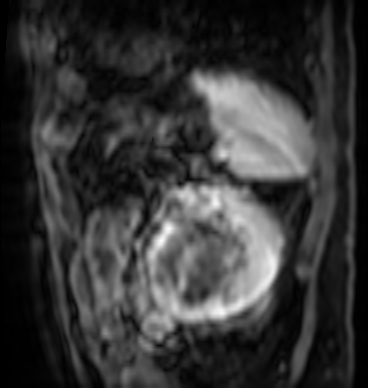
Sagittal reformat of a post-contrast fat-suppressed T1-weighted MRI.
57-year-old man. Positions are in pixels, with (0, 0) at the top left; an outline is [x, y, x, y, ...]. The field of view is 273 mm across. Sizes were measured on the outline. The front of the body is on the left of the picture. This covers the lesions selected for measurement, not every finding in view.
The picture shows a mass in the left kidney, 10.3 × 8.5 cm; outline [165, 190, 212, 190, 223, 201, 233, 202, 260, 211, 255, 224, 259, 231, 258, 237, 251, 245, 256, 256, 244, 293, 205, 322, 177, 322, 153, 293, 141, 258, 149, 245, 150, 235, 156, 228, 160, 198].
Tissue diagnosis of the mass in the left kidney: renal cell carcinoma of the clear cell type.